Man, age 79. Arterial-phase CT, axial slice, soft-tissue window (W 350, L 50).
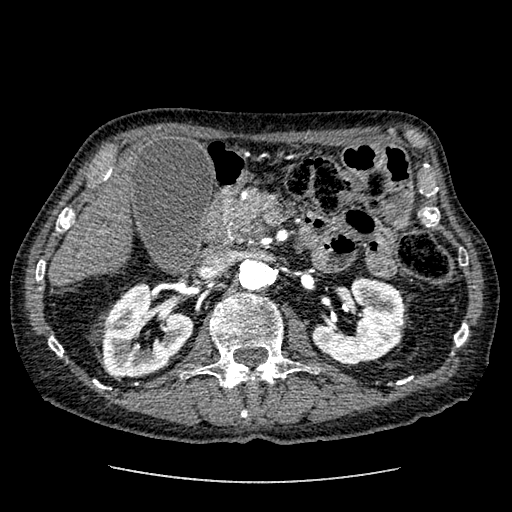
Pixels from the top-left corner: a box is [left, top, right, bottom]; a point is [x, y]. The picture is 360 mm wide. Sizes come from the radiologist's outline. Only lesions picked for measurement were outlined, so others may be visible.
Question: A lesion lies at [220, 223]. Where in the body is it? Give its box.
Answer: Pancreatic head mass, 40 × 34 mm; box [205, 199, 258, 246].
Tissue diagnosis of the pancreatic head mass: ductal adenocarcinoma of the pancreas.